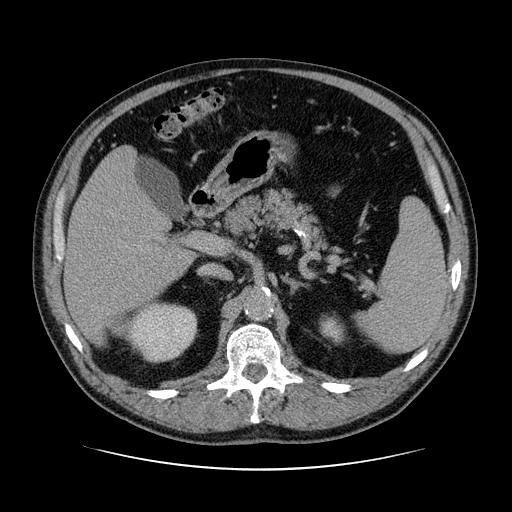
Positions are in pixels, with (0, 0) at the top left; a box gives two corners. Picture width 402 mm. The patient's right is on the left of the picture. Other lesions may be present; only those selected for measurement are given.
FINDINGS: Mass in the right kidney: 1.9 × 1.5 cm, averaging 50 HU; box x1=107 y1=318 x2=130 y2=336.
IMPRESSION: Pathology of the mass in the right kidney: clear cell RCC.
Contrast-enhanced CT (delayed phase), axial slice, soft-tissue window (W 350, L 50).